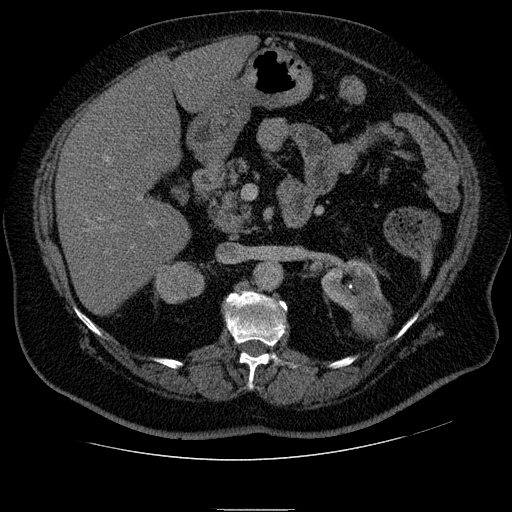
Axial slice of a contrast-enhanced CT, soft-tissue window (W 450, L 110).
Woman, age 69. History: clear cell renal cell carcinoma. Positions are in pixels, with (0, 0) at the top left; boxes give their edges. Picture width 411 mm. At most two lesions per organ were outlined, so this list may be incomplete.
| Finding | Details | Position |
|---|---|---|
| Tumor in the right kidney | 4.1 cm in long axis, mean 85 HU | box (left=154, top=262, right=204, bottom=303) |
| Left renal mass | 4.1 cm in long axis, averaging 45 HU | box (left=352, top=291, right=391, bottom=339) |